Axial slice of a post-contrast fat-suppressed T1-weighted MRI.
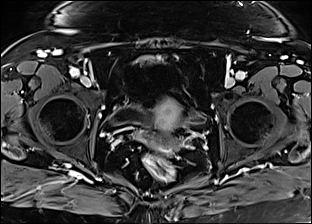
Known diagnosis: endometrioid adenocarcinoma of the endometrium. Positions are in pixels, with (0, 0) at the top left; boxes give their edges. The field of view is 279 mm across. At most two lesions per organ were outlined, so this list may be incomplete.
Measured lesion: Outer part of the uterine tumor (part 1 of 2): 1.0 × 0.7 cm; box (left=157, top=119, right=165, bottom=127). The outer part of the uterine tumor (part 2 of 2) is seen (0.9 cm in long axis); box (left=163, top=107, right=172, bottom=116).